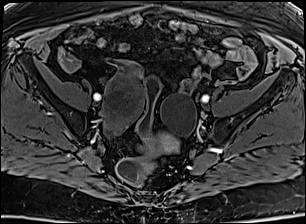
Picture 1: Post-contrast fat-suppressed T1-weighted MRI, axial slice.
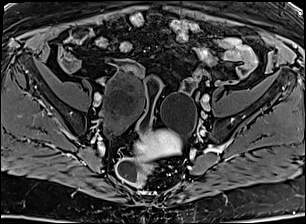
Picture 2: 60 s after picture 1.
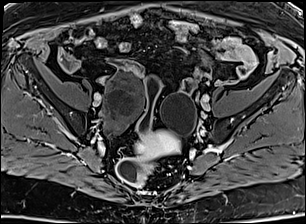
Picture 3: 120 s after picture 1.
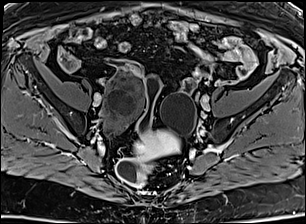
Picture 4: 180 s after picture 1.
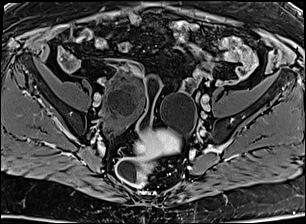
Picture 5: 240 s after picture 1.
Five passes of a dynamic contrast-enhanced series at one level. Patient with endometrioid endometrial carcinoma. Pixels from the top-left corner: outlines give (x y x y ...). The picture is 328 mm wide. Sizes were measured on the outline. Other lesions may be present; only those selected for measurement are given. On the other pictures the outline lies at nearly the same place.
| Finding | Details | Position |
|---|---|---|
| Mass in the right ovary | 74 mm in long axis | outline (118 72 130 73 142 82 143 109 124 132 107 138 98 114 106 84) |
| Lesion in the left ovary | 49 × 39 mm | outline (174 92 186 93 195 105 195 123 191 132 186 135 179 135 173 132 161 117 160 106 164 97) |
Compared with picture 1, the mass in the right ovary has a signal of 1.1× on picture 2, 1.1× on picture 3, 1.1× on picture 4 and 1.2× on picture 5.